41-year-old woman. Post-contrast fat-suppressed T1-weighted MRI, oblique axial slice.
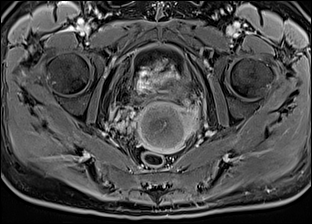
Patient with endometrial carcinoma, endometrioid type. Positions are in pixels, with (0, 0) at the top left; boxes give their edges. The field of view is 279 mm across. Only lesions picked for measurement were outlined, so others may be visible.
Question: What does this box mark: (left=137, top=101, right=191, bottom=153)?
Answer: Uterus, 4.9 × 4.8 cm.